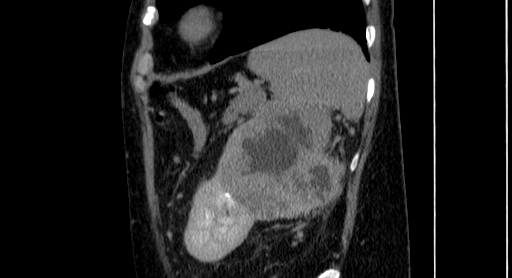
Contrast-enhanced CT (delayed phase), sagittal reformat, soft-tissue window (W 400, L 90).
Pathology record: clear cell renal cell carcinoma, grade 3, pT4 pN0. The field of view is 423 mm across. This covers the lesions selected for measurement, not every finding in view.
Tumor in the left kidney: 110 mm in long axis, mean 60 HU.